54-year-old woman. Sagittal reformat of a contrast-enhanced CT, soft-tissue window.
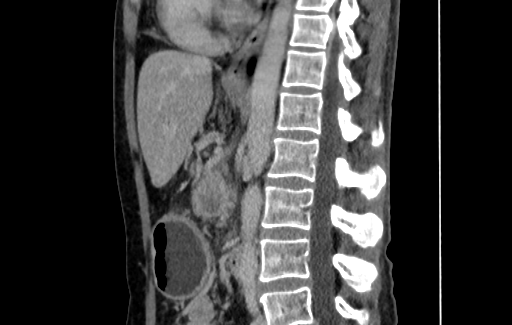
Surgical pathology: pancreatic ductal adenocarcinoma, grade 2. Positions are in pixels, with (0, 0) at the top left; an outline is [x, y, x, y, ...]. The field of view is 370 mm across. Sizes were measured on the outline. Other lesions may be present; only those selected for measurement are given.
Selected for measurement:
- Pancreatic head mass: 2.2 cm in long axis; outline [206, 194, 216, 194, 222, 198, 224, 204, 223, 208, 216, 216, 209, 218, 197, 215, 194, 208, 196, 205, 195, 198]